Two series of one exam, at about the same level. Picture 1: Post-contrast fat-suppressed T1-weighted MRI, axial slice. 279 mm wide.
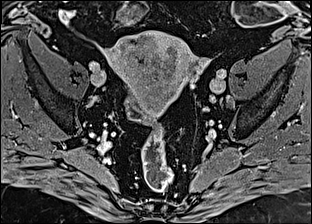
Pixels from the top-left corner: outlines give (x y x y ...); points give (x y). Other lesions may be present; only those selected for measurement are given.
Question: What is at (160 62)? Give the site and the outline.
Answer: Uterus (wall and tumor together), 81 mm in long axis; outline (150 30 182 39 196 58 194 72 178 97 159 117 141 110 128 86 109 65 107 57 110 49 124 36).
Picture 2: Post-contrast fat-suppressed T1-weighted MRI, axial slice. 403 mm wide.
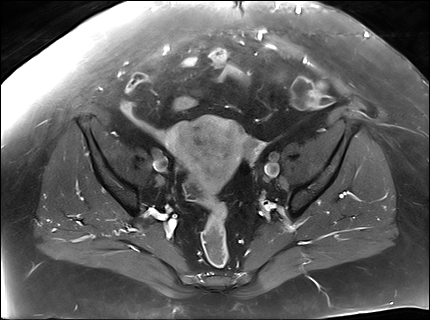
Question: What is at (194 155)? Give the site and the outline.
Answer: Uterus (wall and tumor together), 77 × 67 mm; outline (203 116 217 116 240 124 245 133 239 164 232 177 217 194 209 194 165 144 169 129 182 120 189 122).
The tumor in the uterus proved to be endometrioid adenocarcinoma of the endometrium.